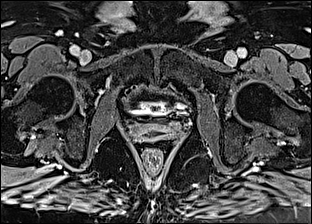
Axial slice of a post-contrast fat-suppressed T1-weighted MRI.
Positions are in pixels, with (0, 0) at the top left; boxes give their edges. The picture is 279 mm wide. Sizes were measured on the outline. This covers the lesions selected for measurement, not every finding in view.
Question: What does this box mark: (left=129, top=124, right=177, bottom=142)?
Answer: Edge of the uterus, 43 × 17 mm.